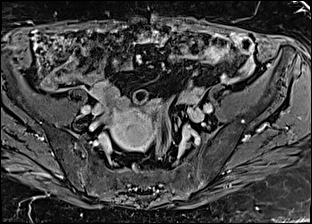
Picture 1: Axial slice of a post-contrast fat-suppressed T1-weighted MRI.
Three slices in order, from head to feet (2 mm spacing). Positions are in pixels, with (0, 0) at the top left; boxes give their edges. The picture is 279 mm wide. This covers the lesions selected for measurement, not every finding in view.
- Tumor-bearing uterus: 44 mm in long axis; box (left=110, top=108, right=155, bottom=151)
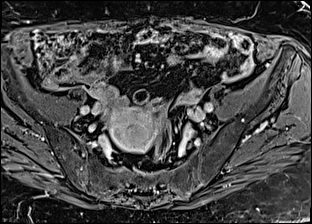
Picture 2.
- Tumor-bearing uterus: 46 mm in long axis; box (left=109, top=107, right=156, bottom=153)
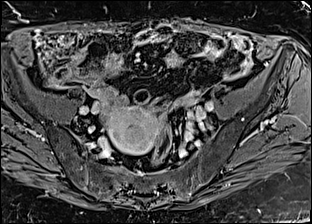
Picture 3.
- Tumor-bearing uterus: 48 × 44 mm; box (left=106, top=106, right=158, bottom=154)
Tissue diagnosis of the tumor in the uterus: endometrial carcinoma, endometrioid type.